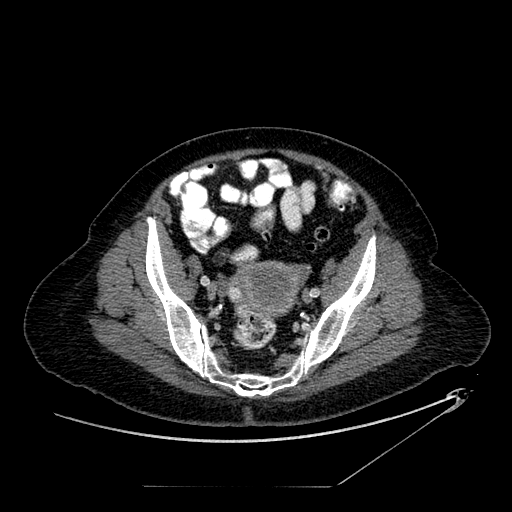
Picture 1: Axial slice of a contrast-enhanced CT, soft-tissue window (W 400, L 90).
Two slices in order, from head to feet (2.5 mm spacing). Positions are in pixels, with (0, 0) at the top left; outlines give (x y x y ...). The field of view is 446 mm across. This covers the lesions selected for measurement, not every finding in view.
- Uterus (wall and tumor together): 5.6 cm in long axis, mean 80 HU; outline (277 261 299 268 301 281 290 309 284 313 271 314 250 307 238 278 241 266)
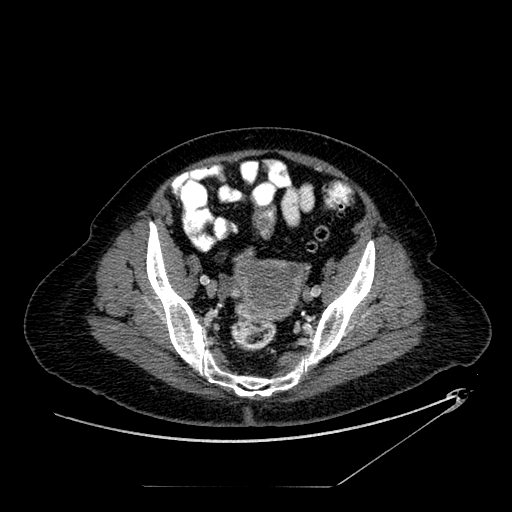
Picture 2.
- Uterus (wall and tumor together): 6.5 × 6.1 cm, mean 75 HU; outline (253 258 303 265 304 273 301 286 287 316 280 319 265 319 250 313 235 274 238 260)
The tumor in the uterus proved to be endometrioid adenocarcinoma of the endometrium.